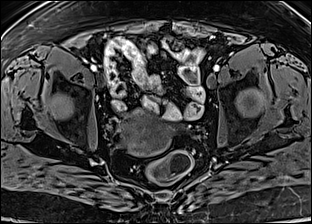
Picture 1: Axial slice of a post-contrast fat-suppressed T1-weighted MRI.
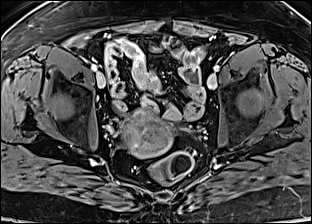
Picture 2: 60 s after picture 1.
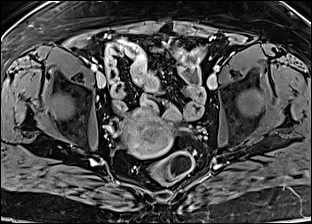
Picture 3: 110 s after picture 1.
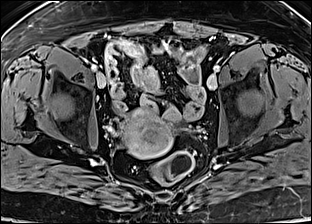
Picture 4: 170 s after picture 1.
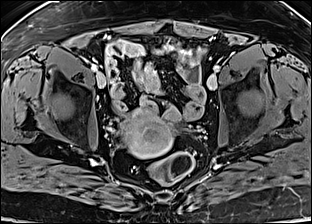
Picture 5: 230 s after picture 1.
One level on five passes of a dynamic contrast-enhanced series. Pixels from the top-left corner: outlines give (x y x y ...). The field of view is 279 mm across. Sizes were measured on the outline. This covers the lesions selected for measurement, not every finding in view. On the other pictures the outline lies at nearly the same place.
The picture shows the tumor-bearing uterus, 4.9 cm in long axis; outline (146 108 166 124 172 134 173 141 167 153 145 158 136 155 129 149 126 134 133 110).
Compared with picture 1, the tumor-bearing uterus has a signal of 1.6× on picture 2, 1.8× on picture 3, 1.8× on picture 4 and 1.9× on picture 5.
The tumor in the uterus proved to be endometrioid adenocarcinoma of the endometrium.